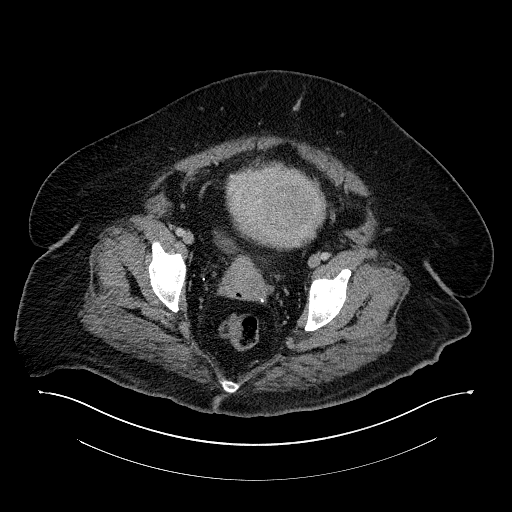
Picture 1: Axial slice of a contrast-enhanced CT, soft-tissue window.
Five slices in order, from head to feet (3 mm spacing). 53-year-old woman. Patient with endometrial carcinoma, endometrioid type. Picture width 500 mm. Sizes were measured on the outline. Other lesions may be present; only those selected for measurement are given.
Uterus (part 1 of 2): 49 × 43 mm. The picture shows the uterus (part 2 of 2), 101 × 78 mm.
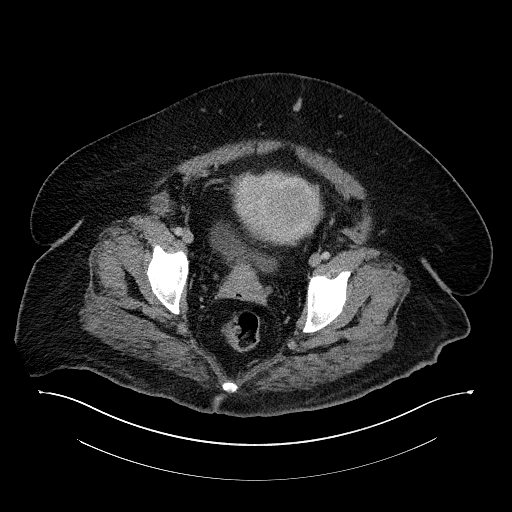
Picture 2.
The picture shows the uterus (part 1 of 2), 49 × 31 mm. The picture shows the uterus (part 2 of 2), 92 × 71 mm.
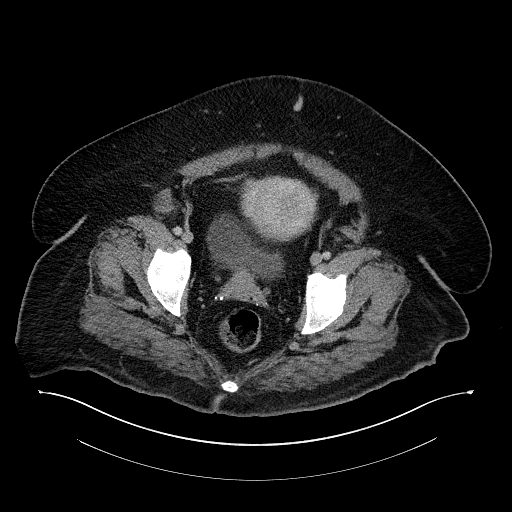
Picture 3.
The outer part of the uterus (part 1 of 2) is seen (45 mm in long axis). Outer part of the uterus (part 2 of 2): 77 × 63 mm.
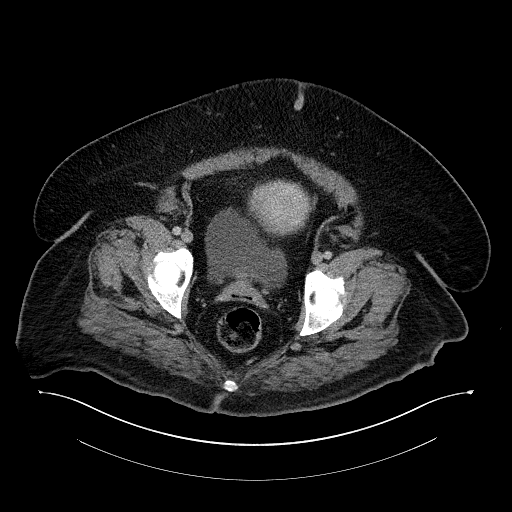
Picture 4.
The edge of the uterus is seen (62 × 49 mm).
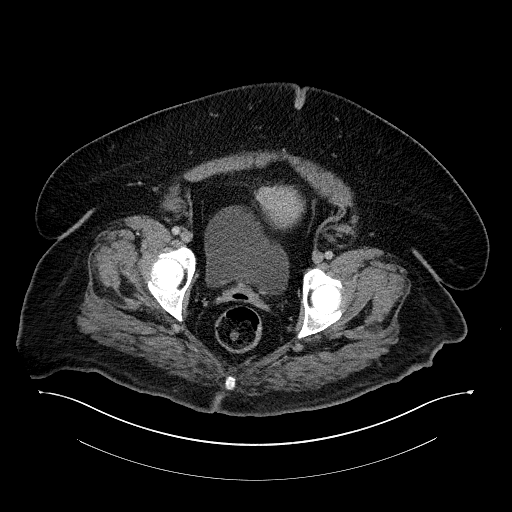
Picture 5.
Edge of the uterus: 51 mm in long axis.